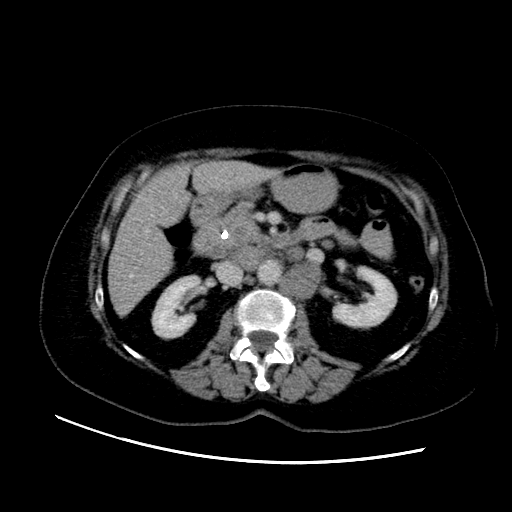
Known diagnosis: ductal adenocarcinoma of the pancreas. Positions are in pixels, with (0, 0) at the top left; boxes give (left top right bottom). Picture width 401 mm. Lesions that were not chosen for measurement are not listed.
FINDINGS:
1. The outer part of the pancreatic lesion is seen (16 mm in long axis); box (231 225 248 243).
2. A para-aortic lymph node (no. 1) is seen (24 × 20 mm); box (232 246 262 270).
3. The picture shows a para-aortic lymph node (no. 2), 27 mm in short axis; box (283 262 320 298).
Axial slice of a contrast-enhanced CT, soft-tissue window (W 300, L 70).